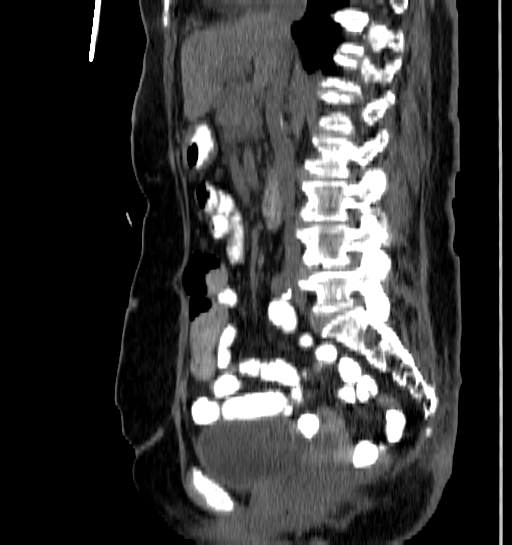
CT, sagittal reformat, soft-tissue window.
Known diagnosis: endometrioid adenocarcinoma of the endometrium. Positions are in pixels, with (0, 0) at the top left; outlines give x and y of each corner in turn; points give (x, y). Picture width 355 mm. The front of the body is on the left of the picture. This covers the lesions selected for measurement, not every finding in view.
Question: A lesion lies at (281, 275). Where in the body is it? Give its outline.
Answer: Outer part of the right retroperitoneal lymph node, 2 mm in short axis; <outline>278 273 287 273 289 274 286 276 280 276 276 274</outline>.
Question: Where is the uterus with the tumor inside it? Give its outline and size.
Answer: <outline>318 407 329 407 340 416 352 442 353 449 344 469 316 483 292 483 291 481 300 474 311 447 318 439 321 421 315 412</outline>, 59 mm in long axis.